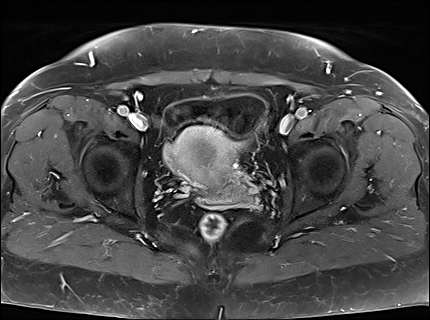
Picture 1: Axial slice of a post-contrast fat-suppressed T1-weighted MRI.
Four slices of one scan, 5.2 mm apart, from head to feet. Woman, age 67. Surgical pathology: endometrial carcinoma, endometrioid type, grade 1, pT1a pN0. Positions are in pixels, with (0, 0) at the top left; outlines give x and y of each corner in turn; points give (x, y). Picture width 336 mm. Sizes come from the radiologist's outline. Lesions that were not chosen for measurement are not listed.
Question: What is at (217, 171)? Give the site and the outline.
Answer: Uterus with the tumor inside it, 50 mm in long axis; <outline>196 126 213 126 224 132 232 141 234 161 228 176 222 182 210 186 199 186 191 184 181 175 173 155 175 141 185 130</outline>.
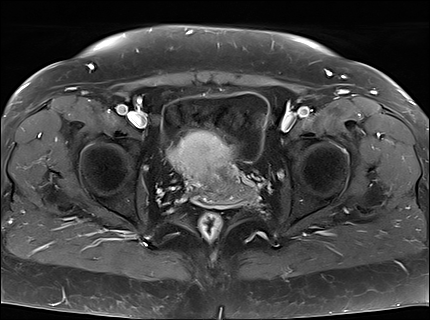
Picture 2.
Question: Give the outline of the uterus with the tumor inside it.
Answer: <outline>196 130 205 130 220 136 226 145 228 154 224 171 207 179 193 177 183 171 178 163 176 150 184 136</outline>, 42 × 38 mm.
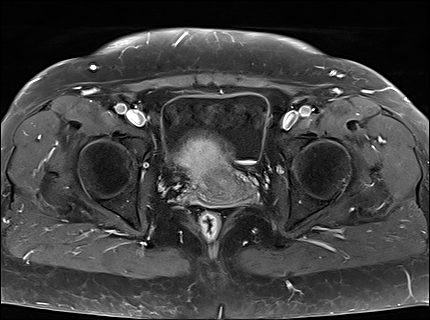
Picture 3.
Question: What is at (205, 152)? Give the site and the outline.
Answer: Uterus, 33 × 31 mm; <outline>198 137 211 138 220 146 221 150 221 162 211 173 205 175 197 175 187 171 181 160 181 151 183 145 188 140</outline>.
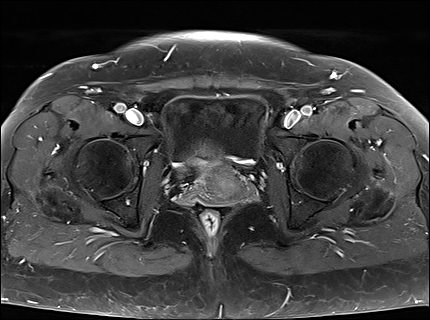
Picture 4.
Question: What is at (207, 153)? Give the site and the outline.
Answer: Edge of the uterus, 19 × 14 mm; <outline>202 142 207 142 211 144 217 150 217 158 214 160 210 161 199 158 196 155 195 150 197 144</outline>.